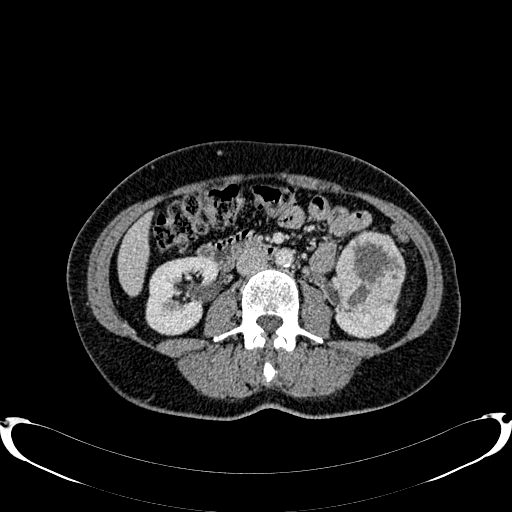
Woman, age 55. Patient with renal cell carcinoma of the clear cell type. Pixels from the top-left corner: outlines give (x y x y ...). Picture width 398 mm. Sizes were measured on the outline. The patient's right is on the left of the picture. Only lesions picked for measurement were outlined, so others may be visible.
[{"finding": "left renal mass", "details": "6.5 × 5.2 cm", "outline": "(362 234 388 235 404 262 401 283 385 301 375 306 362 309 347 307 340 299 337 283 337 265 342 252 349 241)"}]
Axial slice of a venous-phase CT, soft-tissue window.